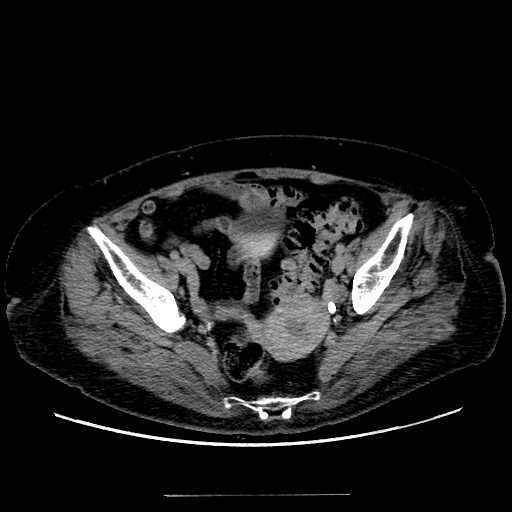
Picture 1: Contrast-enhanced CT, axial slice, soft-tissue window (W 300, L 70).
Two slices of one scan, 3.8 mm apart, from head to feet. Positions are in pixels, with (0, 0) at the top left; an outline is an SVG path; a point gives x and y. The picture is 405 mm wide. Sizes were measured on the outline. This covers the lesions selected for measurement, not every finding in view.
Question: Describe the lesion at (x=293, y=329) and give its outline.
Answer: Uterine tumor, 2.7 × 2.2 cm; outline M291 315H306L311 332L308 341L301 343L288 338L281 327L282 318Z.
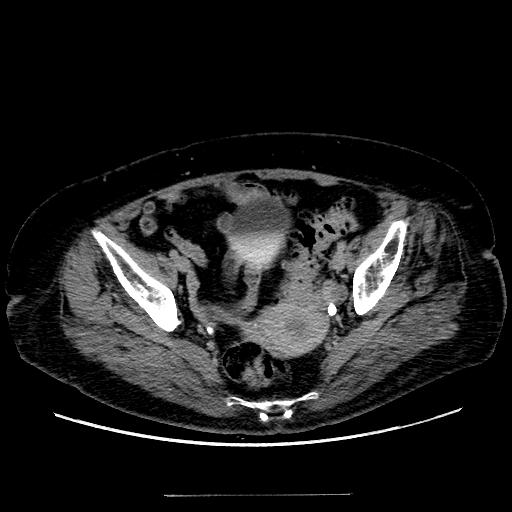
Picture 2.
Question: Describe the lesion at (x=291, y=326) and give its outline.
Answer: Uterine tumor, 2.5 × 2.0 cm; outline M296 313L307 321L309 326V332L306 338L299 340L290 338L284 334L281 322L286 314Z.
Pathology of the uterine tumor: endometrioid adenocarcinoma of the endometrium.